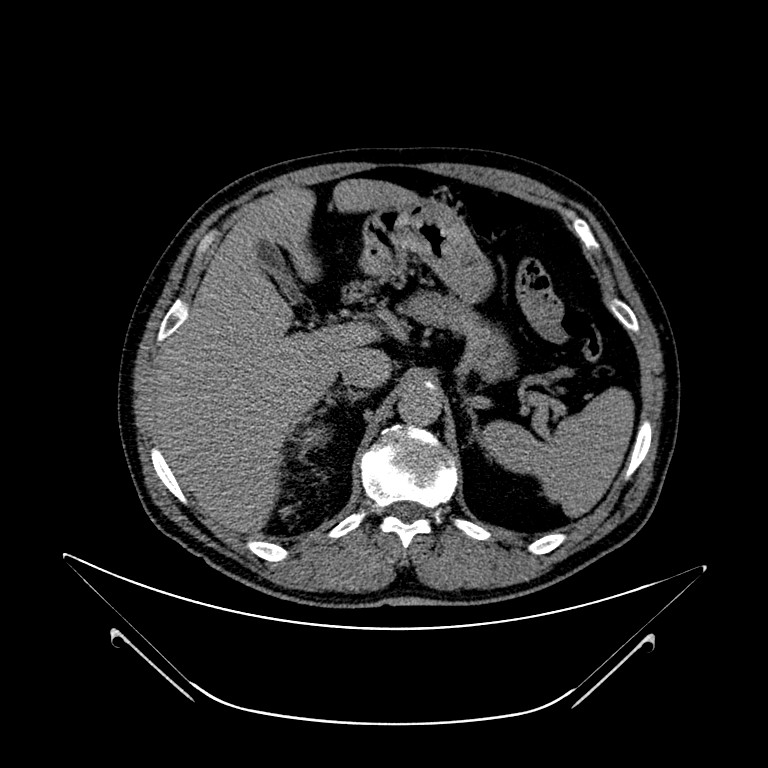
Picture 1: Axial slice of a delayed-phase CT, soft-tissue window (W 300, L 70), mean of 3 thin slices.
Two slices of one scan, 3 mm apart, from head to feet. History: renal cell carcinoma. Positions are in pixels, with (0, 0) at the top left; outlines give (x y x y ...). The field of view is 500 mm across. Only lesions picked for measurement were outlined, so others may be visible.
Edge of the outlined region in the right kidney: 26 × 14 mm; outline (314 426 328 427 332 437 331 441 316 447 302 456 298 453 298 444 307 428).
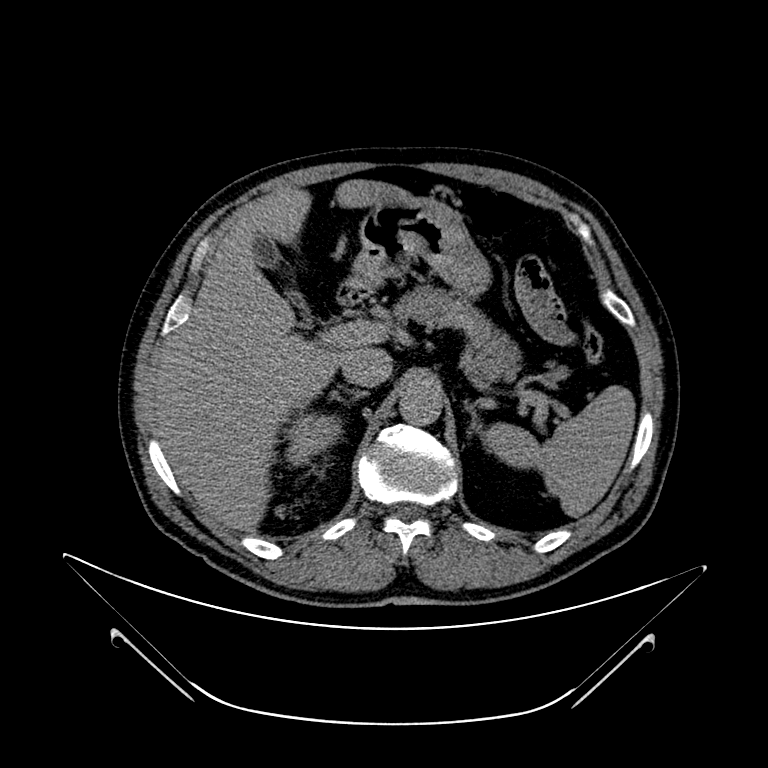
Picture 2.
The picture shows the edge of the outlined region in the right kidney, 44 × 28 mm; outline (317 412 339 419 343 424 343 432 338 442 303 465 296 465 286 460 285 449 290 442 292 425 298 416).